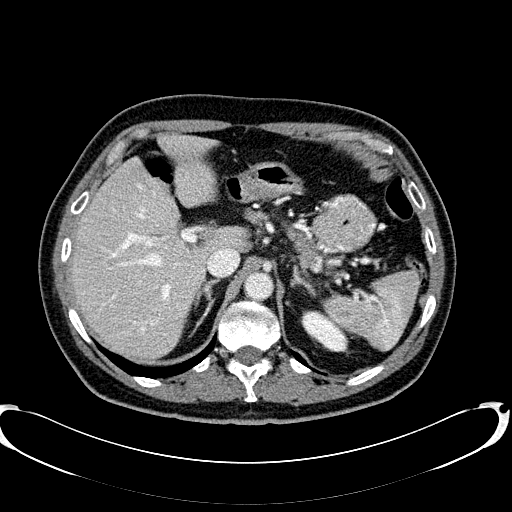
Picture 1: CT, axial slice, soft-tissue window.
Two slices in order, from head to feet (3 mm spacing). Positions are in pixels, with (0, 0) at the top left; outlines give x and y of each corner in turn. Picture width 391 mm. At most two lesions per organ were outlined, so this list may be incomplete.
FINDINGS: A tumor in the pancreas is seen (3.5 × 1.7 cm); <outline>288 229 296 229 319 249 320 256 314 267 302 266 299 254 288 236</outline>.
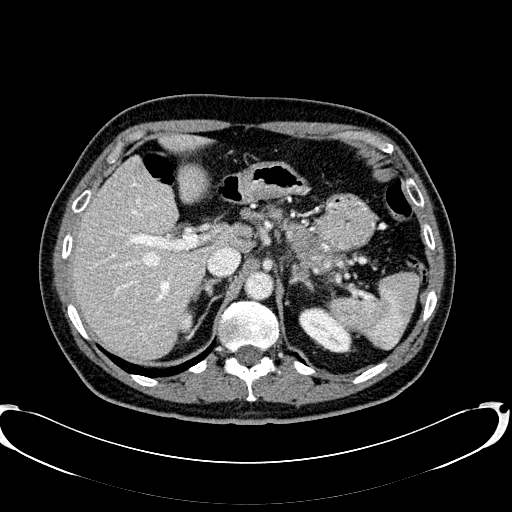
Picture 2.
FINDINGS: Tumor in the pancreas: 3.9 × 2.3 cm; <outline>303 227 313 233 329 252 329 267 323 273 311 271 300 262 296 254 294 238</outline>.
IMPRESSION: Tissue diagnosis of the tumor in the pancreas: ductal adenocarcinoma of the pancreas.